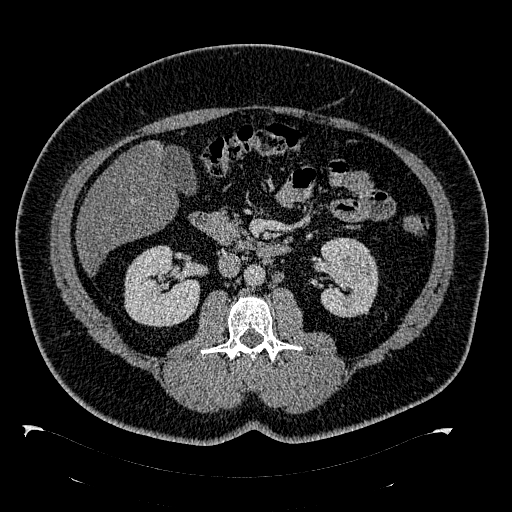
Picture 1: Venous-phase CT, axial slice, soft-tissue window, mean of 3 thin slices.
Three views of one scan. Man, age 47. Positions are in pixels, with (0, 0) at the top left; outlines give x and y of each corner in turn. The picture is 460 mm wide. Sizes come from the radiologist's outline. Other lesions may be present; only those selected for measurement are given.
- Tumor in the left kidney: 40 × 36 mm; <outline>349 244 361 249 368 261 368 271 365 279 356 283 341 283 336 281 331 276 328 267 328 256 332 248 338 245</outline>
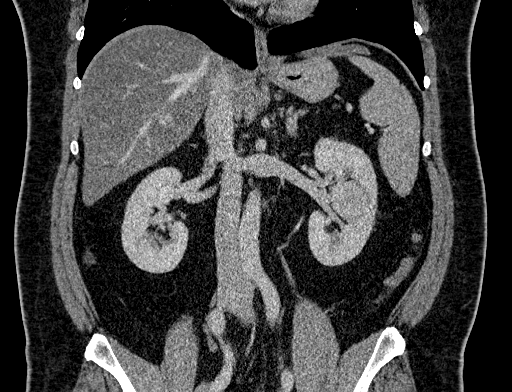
Picture 2: Coronal reformat of a contrast-enhanced CT (venous phase), soft-tissue window (W 350, L 50).
- Tumor in the left kidney: 42 × 32 mm; <outline>358 181 372 193 369 195 367 206 354 216 341 216 328 205 329 203 328 199 333 184 340 182</outline>
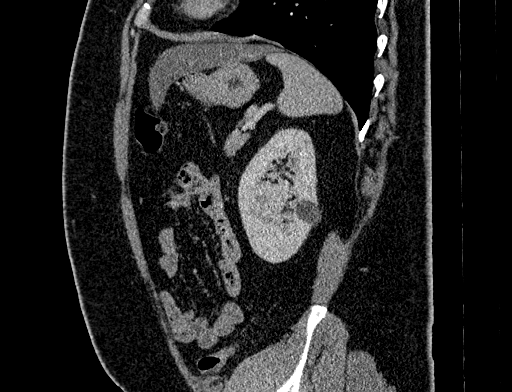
Picture 3: Sagittal reformat of a contrast-enhanced CT (venous phase), soft-tissue window (W 350, L 50).
- Tumor in the left kidney: 37 × 32 mm; <outline>267 181 274 182 284 194 282 209 271 216 259 216 248 206 249 204 244 199 251 182</outline>
Whole tumor in the left kidney: 40 × 36 mm across and 32 mm from top to bottom; volume about 23 mL.
The tumor in the left kidney proved to be clear cell RCC.